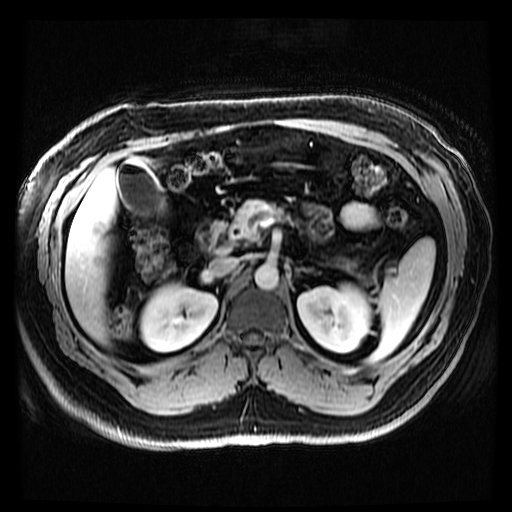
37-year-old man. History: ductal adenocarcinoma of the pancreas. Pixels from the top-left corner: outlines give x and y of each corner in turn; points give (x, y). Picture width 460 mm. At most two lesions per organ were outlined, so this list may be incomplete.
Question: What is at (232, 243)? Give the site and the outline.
Answer: Edge of the retroperitoneal lymph node, 5 mm in short axis; <outline>224 239 247 243 249 246 246 247 233 246 223 243 222 241</outline>.
Axial slice of a post-contrast fat-suppressed T1-weighted MRI.